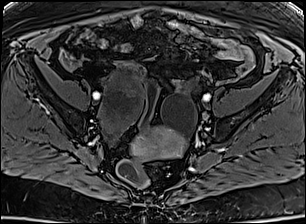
Picture 1: Axial slice of a post-contrast fat-suppressed T1-weighted MRI.
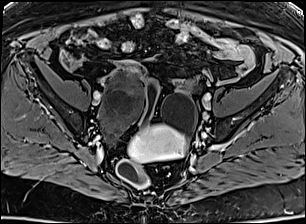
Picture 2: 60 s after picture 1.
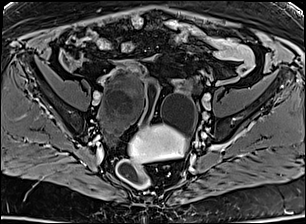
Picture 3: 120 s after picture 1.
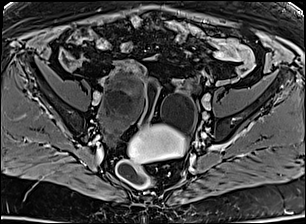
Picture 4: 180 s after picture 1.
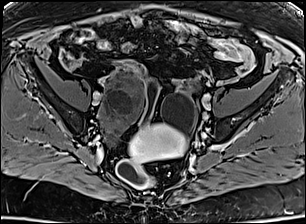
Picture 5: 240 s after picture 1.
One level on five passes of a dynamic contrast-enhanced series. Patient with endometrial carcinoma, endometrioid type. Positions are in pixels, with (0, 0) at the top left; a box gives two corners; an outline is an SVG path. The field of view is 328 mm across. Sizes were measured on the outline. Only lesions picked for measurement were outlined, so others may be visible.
A right ovarian mass is seen (82 × 45 mm); outline M117 71H124L141 79L143 107L139 118L123 132L119 141L108 145L103 138L98 113L106 79Z. Edge of the tumor in the uterus: 24 × 16 mm; outline M165 133L176 136L179 141V147L174 149L167 148L162 144L160 139V135Z. The picture shows a left ovarian lesion (part 1 of 2), 48 × 37 mm; outline M171 93H183L187 95L194 105L195 122L192 132L188 134L183 133L174 126L167 123L162 118L161 104L165 96Z. The picture shows a left ovarian lesion (part 2 of 2), 12 × 10 mm; box x1=191 y1=81 x2=200 y2=91.